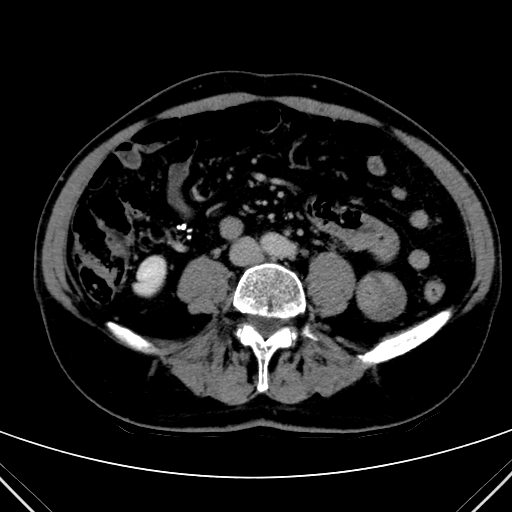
Picture 1: Contrast-enhanced CT, axial slice, soft-tissue window (W 300, L 70), mean of 3 thin slices.
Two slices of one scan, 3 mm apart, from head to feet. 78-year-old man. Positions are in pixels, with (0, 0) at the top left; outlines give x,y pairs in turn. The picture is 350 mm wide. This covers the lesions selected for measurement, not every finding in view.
FINDINGS: The picture shows a mass in the left kidney, 3.6 × 3.3 cm, about 55 HU; outline (376,271,385,272,396,277,403,285,406,296,405,305,402,312,386,321,379,321,366,316,360,309,356,298,356,289,360,279,365,275).
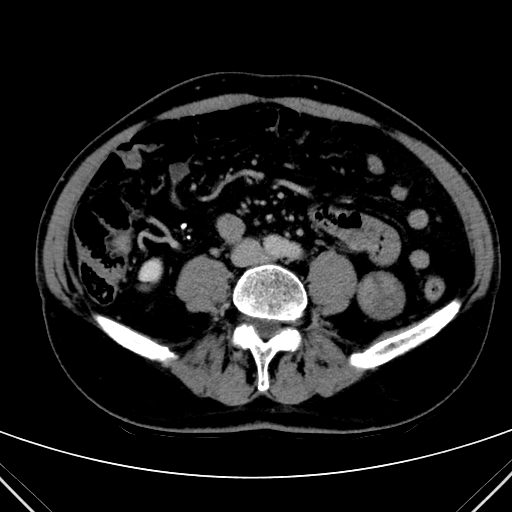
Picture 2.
FINDINGS: Mass in the left kidney: 3.5 × 3.2 cm, mean 50 HU; outline (387,272,402,284,405,300,403,308,396,315,387,319,378,319,362,310,358,303,357,290,361,279,369,273).
IMPRESSION: Tissue diagnosis of the mass in the left kidney: renal cell carcinoma of the clear cell type.